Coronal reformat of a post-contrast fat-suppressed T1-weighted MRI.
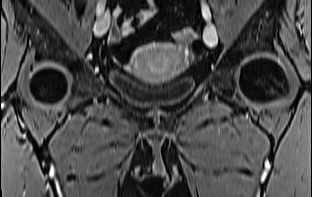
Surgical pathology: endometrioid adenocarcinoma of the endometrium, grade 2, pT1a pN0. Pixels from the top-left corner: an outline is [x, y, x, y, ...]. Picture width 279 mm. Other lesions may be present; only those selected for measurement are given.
Tumor-bearing uterus: 62 × 38 mm; outline [147, 43, 174, 43, 183, 47, 192, 59, 185, 71, 161, 84, 150, 84, 124, 68, 137, 47].